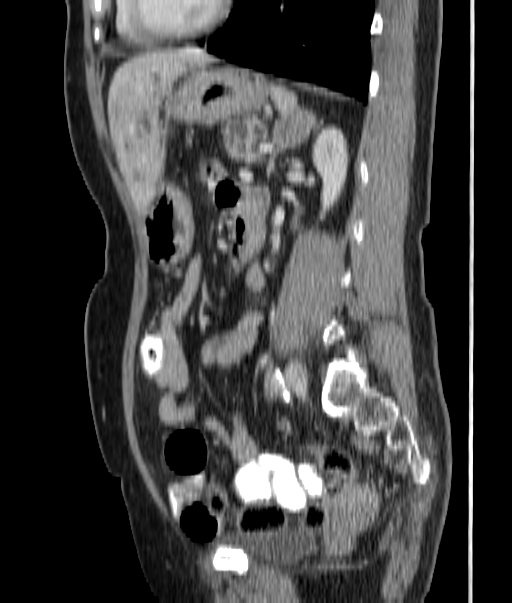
Sagittal reformat of a CT, soft-tissue window (W 400, L 50).
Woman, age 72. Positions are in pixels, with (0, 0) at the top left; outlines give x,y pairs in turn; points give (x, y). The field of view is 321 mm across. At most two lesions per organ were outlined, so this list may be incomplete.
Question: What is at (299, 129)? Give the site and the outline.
Answer: Left adrenal mass, 30 × 21 mm, mean 60 HU; outline (296,105,308,111,312,116,314,123,303,142,295,147,276,146,273,130,289,106).